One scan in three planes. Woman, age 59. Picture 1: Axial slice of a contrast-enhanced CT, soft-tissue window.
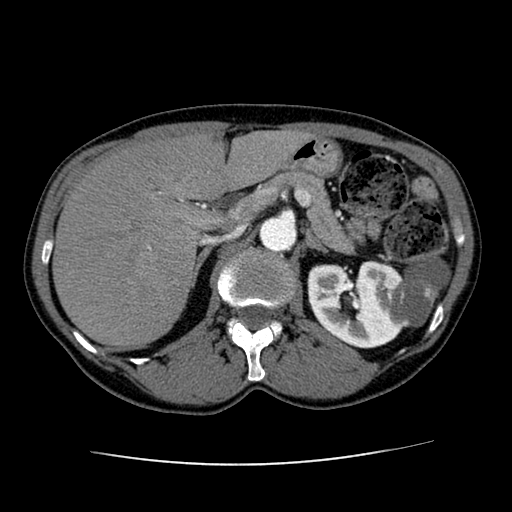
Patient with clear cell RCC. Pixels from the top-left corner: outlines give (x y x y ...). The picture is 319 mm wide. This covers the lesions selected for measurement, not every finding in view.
FINDINGS: A left renal mass is seen (51 × 26 mm); outline (433 256 443 259 450 269 450 277 439 291 425 322 416 327 391 322 391 299 404 278 406 266 424 257).
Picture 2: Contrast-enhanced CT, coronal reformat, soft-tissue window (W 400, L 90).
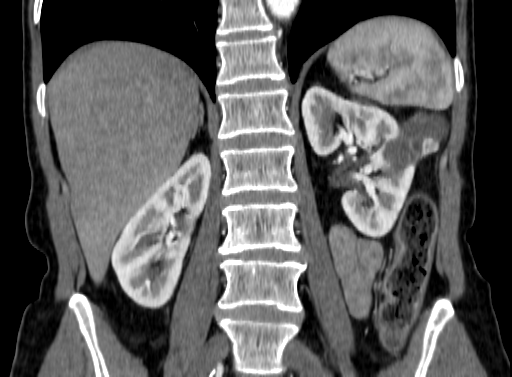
FINDINGS: The picture shows a left renal mass, 48 × 28 mm; outline (417 110 439 110 447 126 445 139 436 151 402 171 388 167 382 150 387 142 396 137 398 126).
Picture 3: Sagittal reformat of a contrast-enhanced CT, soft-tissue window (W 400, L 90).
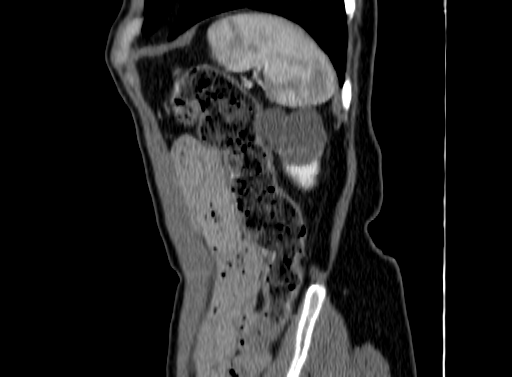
FINDINGS: Left renal mass: 46 × 37 mm; outline (300 104 310 104 321 118 326 141 311 163 289 165 261 137 260 113 272 106 280 106 285 111 291 112).
Whole left renal mass: 51 × 26 mm across and 44 mm from top to bottom; volume about 29 mL.